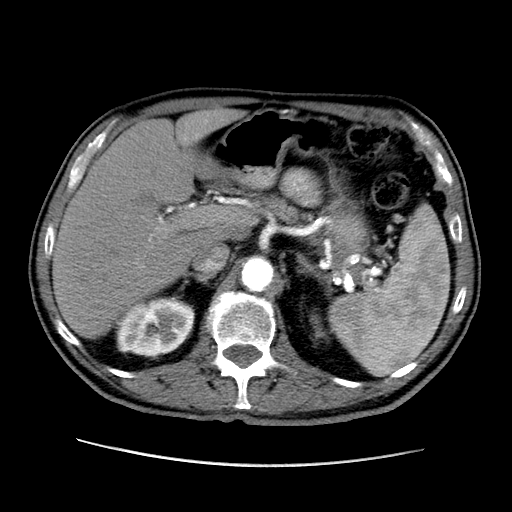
CT, axial slice, soft-tissue window (W 300, L 70).
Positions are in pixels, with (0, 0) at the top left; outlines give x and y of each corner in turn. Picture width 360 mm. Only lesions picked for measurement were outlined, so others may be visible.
Pancreatic mass: 36 × 17 mm, mean 70 HU; <outline>337 238 344 238 351 244 352 251 348 259 350 263 359 263 363 267 362 279 359 283 353 282 349 273 337 270 333 265 330 249 332 242</outline>.